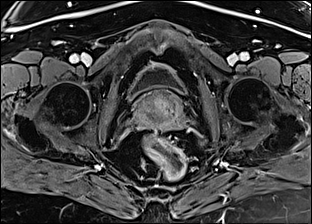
Axial slice of a post-contrast fat-suppressed T1-weighted MRI.
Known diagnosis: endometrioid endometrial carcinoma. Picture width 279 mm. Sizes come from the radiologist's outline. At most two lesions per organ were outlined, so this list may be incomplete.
- Uterus: 45 × 34 mm